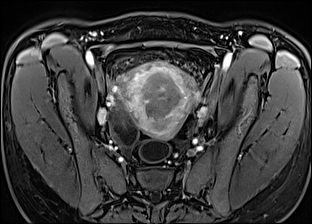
Picture 1: Oblique axial slice of a post-contrast fat-suppressed T1-weighted MRI.
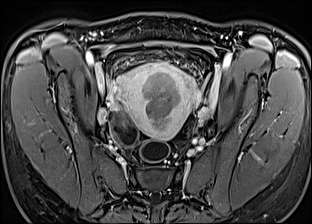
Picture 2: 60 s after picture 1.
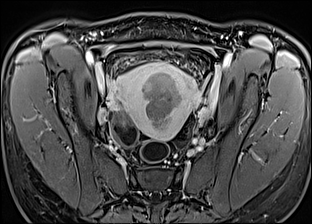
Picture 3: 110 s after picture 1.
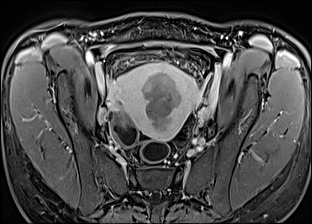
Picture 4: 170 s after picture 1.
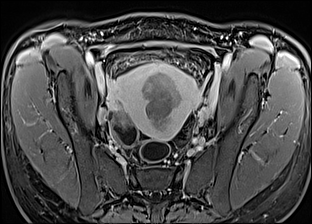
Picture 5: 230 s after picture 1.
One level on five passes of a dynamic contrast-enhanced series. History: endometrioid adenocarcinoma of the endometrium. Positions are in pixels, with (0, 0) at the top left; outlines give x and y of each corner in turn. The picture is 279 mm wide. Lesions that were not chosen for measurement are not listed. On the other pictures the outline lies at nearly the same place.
Right iliac lymph node: 1.0 cm in short axis; <outline>101 107 104 107 107 112 105 122 102 125 99 124 97 118 97 111</outline>. The tumor-bearing uterus is seen (7.7 cm in long axis); <outline>146 63 166 63 194 79 198 90 198 100 173 138 155 138 143 133 126 114 115 91 115 80 118 76</outline>. The picture shows a left iliac lymph node, 1.1 cm in short axis; <outline>204 106 208 109 209 114 204 120 203 125 200 126 198 125 199 119 197 112 201 107</outline>.